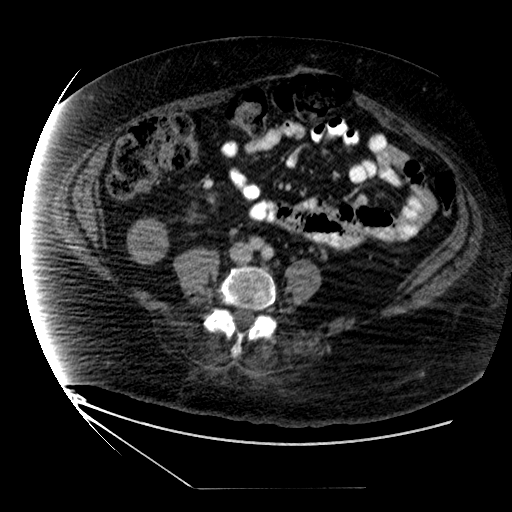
Axial slice of a contrast-enhanced CT, soft-tissue window (W 400, L 90).
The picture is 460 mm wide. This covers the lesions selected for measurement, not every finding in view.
Measured lesion: Right renal mass: 44 × 39 mm, mean 65 HU.